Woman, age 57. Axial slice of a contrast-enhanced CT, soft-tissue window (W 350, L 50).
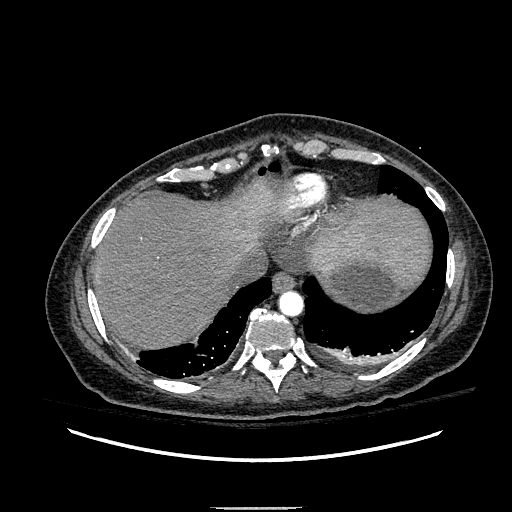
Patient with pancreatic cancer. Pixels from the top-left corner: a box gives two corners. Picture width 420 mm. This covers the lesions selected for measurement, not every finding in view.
FINDINGS: A hepatic lesion is seen (13 × 11 mm, about 45 HU); box x1=265 y1=177 x2=279 y2=190.